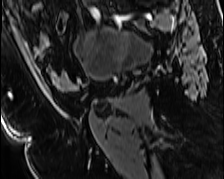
Sagittal reformat of a post-contrast fat-suppressed T1-weighted MRI.
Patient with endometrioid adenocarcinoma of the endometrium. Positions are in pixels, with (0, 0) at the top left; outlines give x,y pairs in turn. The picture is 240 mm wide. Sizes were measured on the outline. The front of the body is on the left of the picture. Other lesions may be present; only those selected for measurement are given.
A right ovarian mass is seen (87 × 58 mm); outline (95,26,109,26,112,30,130,32,144,39,150,45,152,54,142,64,119,71,107,79,97,79,85,73,72,47,75,43,81,42,75,39,83,38).